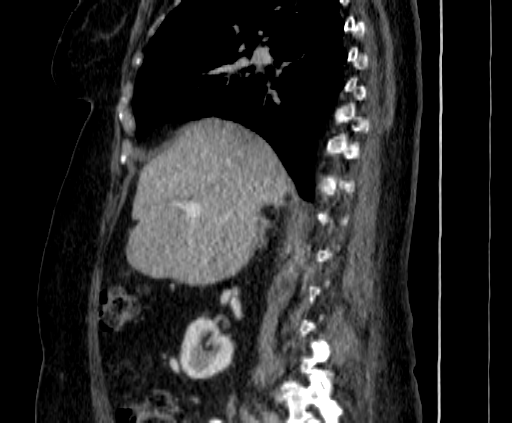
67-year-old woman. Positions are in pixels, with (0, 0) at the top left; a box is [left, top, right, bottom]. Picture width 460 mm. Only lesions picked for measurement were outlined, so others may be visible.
- Lesion in the right adrenal gland: 20 × 18 mm; box [259, 203, 278, 222]
Sagittal reformat of a contrast-enhanced CT, soft-tissue window.